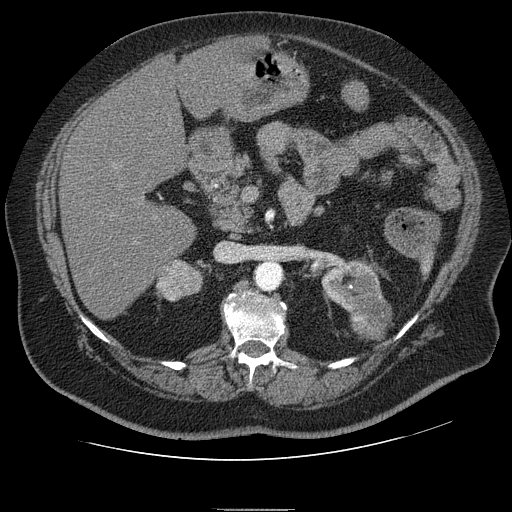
Picture 1: Contrast-enhanced CT, axial slice, soft-tissue window (W 400, L 40).
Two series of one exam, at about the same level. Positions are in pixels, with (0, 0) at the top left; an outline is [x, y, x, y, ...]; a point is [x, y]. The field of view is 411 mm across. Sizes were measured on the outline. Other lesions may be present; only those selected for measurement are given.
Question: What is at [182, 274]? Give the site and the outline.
Answer: Tumor in the right kidney, 38 × 30 mm, averaging 85 HU; outline [182, 260, 202, 274, 203, 285, 198, 291, 175, 301, 170, 301, 160, 296, 157, 287, 157, 278, 168, 264].
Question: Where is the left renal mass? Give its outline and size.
Answer: Outline [360, 270, 369, 270, 377, 276, 383, 294, 391, 307, 391, 321, 385, 337, 381, 340, 365, 338, 352, 329, 353, 282], 59 mm in long axis, about 45 HU.
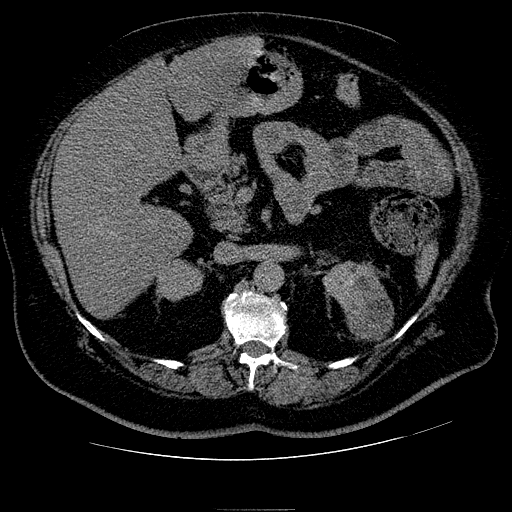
Picture 2: Contrast-enhanced CT (delayed phase), axial slice, soft-tissue window (W 300, L 70).
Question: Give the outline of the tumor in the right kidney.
Answer: Outline [184, 260, 198, 268, 201, 276, 201, 285, 199, 290, 179, 300, 170, 300, 162, 295, 158, 290, 155, 278, 157, 268, 166, 261], 39 × 34 mm, mean 60 HU.
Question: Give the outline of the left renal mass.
Answer: Outline [361, 270, 372, 272, 377, 277, 393, 310, 393, 323, 380, 340, 357, 338, 347, 325, 347, 288, 351, 276], 59 × 39 mm, mean 40 HU.
The tumor in the right kidney measures 85 HU on picture 1 and 60 HU on picture 2 (delayed phase).
Tissue diagnosis of the tumor in the right kidney: renal cell carcinoma of the clear cell type.